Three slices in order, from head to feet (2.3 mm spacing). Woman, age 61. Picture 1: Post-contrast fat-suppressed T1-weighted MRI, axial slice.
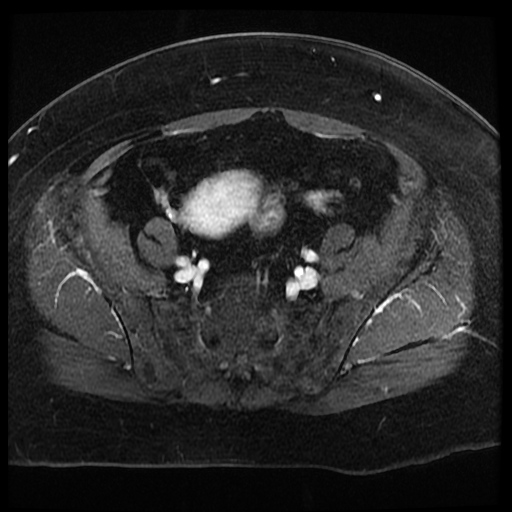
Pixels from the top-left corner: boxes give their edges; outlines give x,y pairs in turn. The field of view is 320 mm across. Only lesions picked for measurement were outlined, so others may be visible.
FINDINGS: A uterine tumor is seen (22 × 20 mm); outline (236,177,245,178,251,181,255,187,253,201,250,205,242,208,233,207,223,197,221,192,221,188,225,181).
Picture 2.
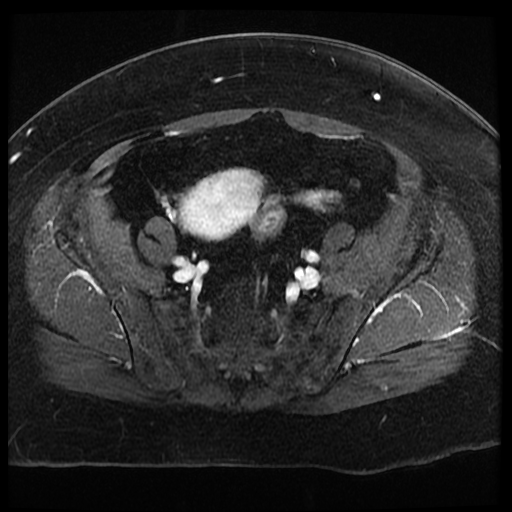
FINDINGS:
1. The picture shows the outer part of the uterine lesion, 8 mm in long axis; box (left=209, top=204, right=221, bottom=211).
2. Uterine tumor: 27 mm in long axis; outline (230,174,248,174,257,179,258,196,251,210,234,209,218,196,217,187,222,177).
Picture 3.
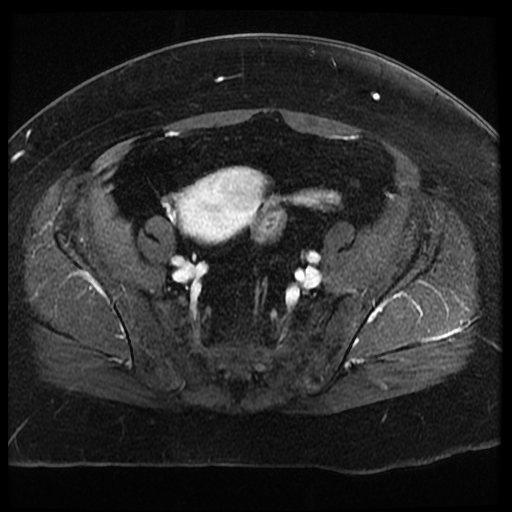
FINDINGS:
1. A uterine lesion is seen (13 × 7 mm); outline (210,202,222,206,222,211,216,214,207,212,203,208,203,203).
2. The picture shows a uterine tumor, 29 × 26 mm; outline (232,172,249,172,255,174,260,183,257,206,246,211,232,210,223,202,216,187,220,178).
IMPRESSION: Pathology of the uterine tumor: endometrioid endometrial carcinoma.